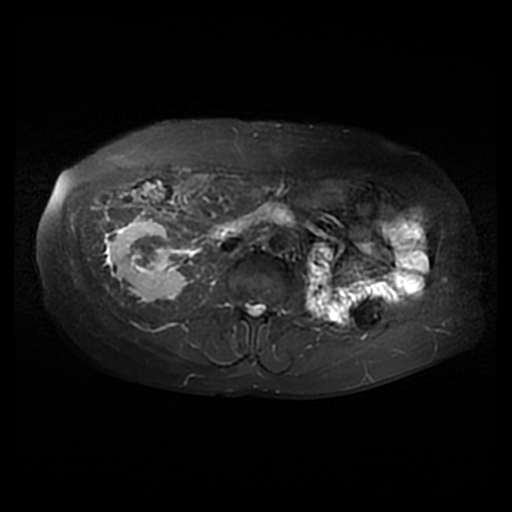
Picture 1: Axial slice of a fat-suppressed T2-weighted MRI.
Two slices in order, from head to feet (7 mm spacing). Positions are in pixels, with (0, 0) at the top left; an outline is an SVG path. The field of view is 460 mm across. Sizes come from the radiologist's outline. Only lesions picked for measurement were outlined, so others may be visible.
[{"finding": "outlined region in the right kidney", "outline": "M147 277L155 282V290L150 293L141 291L138 285L140 279Z"}]
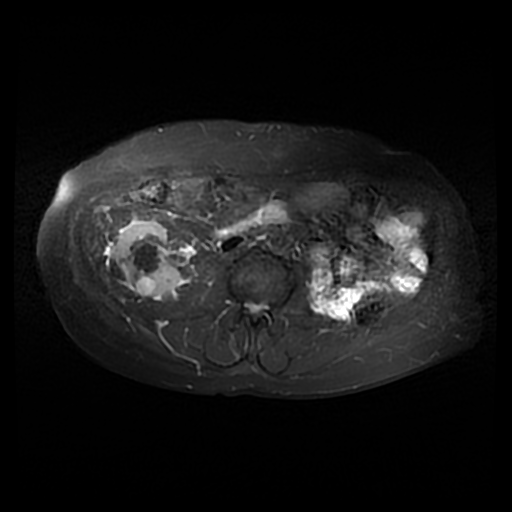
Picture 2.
[{"finding": "outlined region in the right kidney", "outline": "M151 275L161 278L164 287L162 293L157 295L145 296L139 295L134 285L136 279L140 277Z"}]